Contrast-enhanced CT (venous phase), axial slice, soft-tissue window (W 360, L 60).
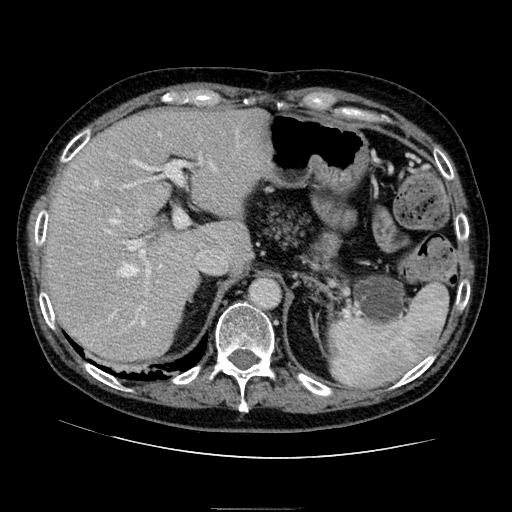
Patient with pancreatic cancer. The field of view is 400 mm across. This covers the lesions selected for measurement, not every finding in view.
Mass in the pancreas (part 1 of 2): 22 mm in long axis. Mass in the pancreas (part 2 of 2): 44 × 39 mm.